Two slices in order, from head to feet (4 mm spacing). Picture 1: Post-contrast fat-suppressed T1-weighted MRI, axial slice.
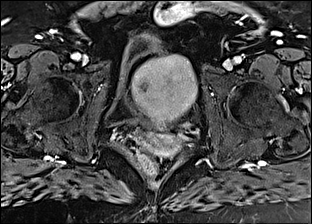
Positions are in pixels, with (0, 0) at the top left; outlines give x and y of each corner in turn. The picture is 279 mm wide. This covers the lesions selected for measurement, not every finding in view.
FINDINGS: Tumor-bearing uterus: 9.3 × 6.2 cm; <outline>181 55 190 60 194 69 197 95 189 109 167 128 180 138 181 149 177 154 163 157 138 147 135 142 135 133 153 131 157 127 134 100 130 83 136 69 145 62 160 56</outline>.
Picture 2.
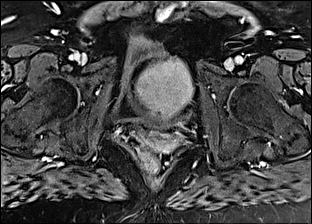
FINDINGS:
1. Uterus (part 1 of 2): 3.5 × 1.6 cm; <outline>147 133 176 134 182 139 182 144 176 149 166 151 146 144 144 142 144 137</outline>.
2. Uterus (part 2 of 2): 5.7 cm in long axis; <outline>168 58 180 59 188 66 192 80 193 94 191 100 183 110 171 117 158 118 150 115 137 98 135 82 144 68 156 61</outline>.